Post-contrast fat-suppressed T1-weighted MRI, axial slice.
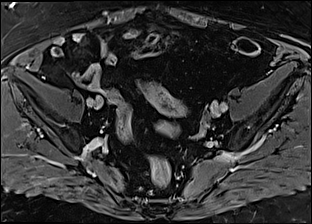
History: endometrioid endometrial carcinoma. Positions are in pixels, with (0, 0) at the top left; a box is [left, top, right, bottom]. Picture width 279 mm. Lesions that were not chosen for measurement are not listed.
The picture shows the edge of the uterus, 24 mm in long axis; box [155, 120, 180, 138].